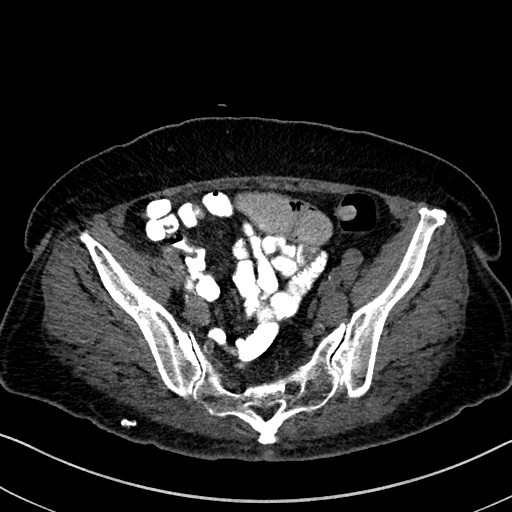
Picture 1: Axial slice of a CT, soft-tissue window (W 450, L 110).
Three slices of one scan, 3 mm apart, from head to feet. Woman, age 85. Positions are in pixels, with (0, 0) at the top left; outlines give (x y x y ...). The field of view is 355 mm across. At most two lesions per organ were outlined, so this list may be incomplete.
The picture shows a left iliac lymph node, 1.9 cm in short axis, averaging 55 HU; outline (337 292 342 292 347 295 348 299 347 302 348 306 346 313 340 322 337 325 328 325 321 321 318 315 318 308 324 299).
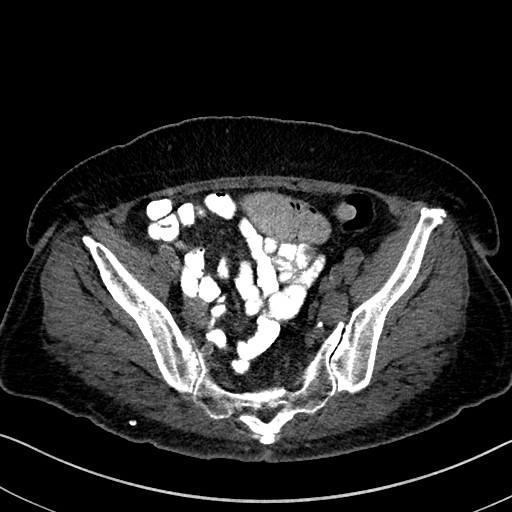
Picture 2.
A left iliac lymph node is seen (2.0 cm in short axis, averaging 50 HU); outline (331 293 344 293 348 301 346 316 332 324 321 322 318 317 318 311 323 298).
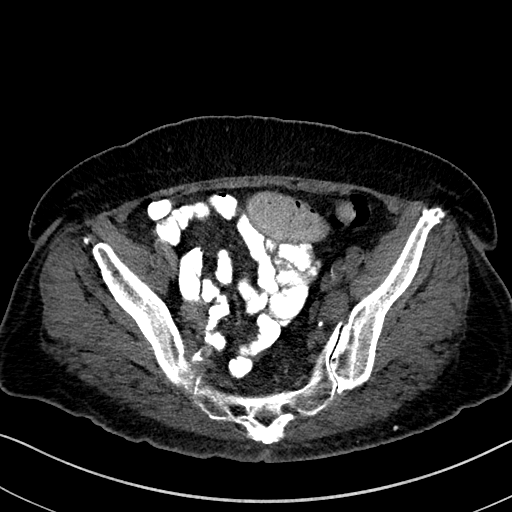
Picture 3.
A left iliac lymph node is seen (2.4 × 1.8 cm, about 40 HU); outline (336 291 342 291 347 296 348 310 345 316 340 320 334 322 326 321 320 315 321 304 324 299 331 293).